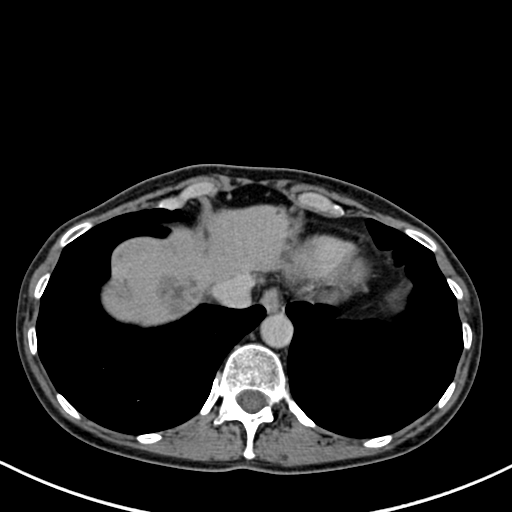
Picture 1: Axial slice of a contrast-enhanced CT, soft-tissue window.
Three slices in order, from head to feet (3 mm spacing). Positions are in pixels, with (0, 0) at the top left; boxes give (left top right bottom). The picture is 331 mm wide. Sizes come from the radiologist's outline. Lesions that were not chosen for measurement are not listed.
Mass in the liver: 3.5 × 2.9 cm; box (152 269 203 315).
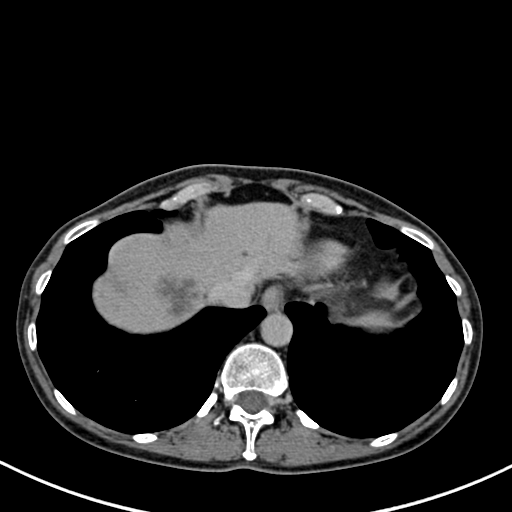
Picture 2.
A mass in the liver is seen (3.5 cm in long axis); box (153 271 206 317).
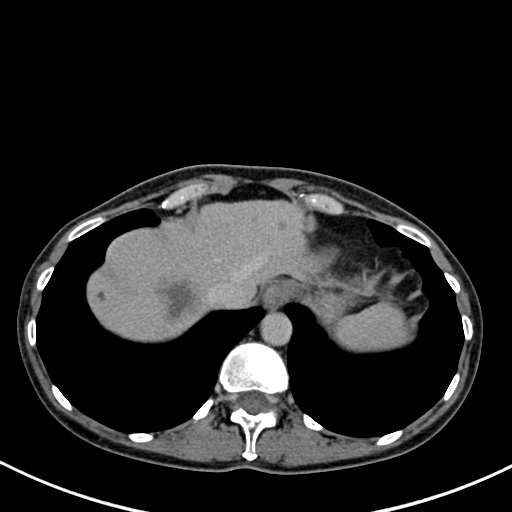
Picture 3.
Mass in the liver: 3.5 × 3.1 cm; box (153 274 205 321).